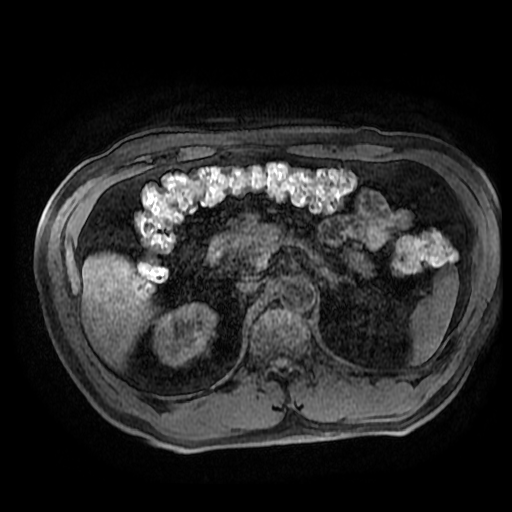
Picture 1: Fat-suppressed T1-weighted MRI, axial slice.
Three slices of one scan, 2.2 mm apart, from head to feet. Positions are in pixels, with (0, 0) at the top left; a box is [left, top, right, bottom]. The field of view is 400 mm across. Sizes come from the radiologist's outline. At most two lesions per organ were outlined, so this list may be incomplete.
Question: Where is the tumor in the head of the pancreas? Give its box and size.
Answer: Box [230, 224, 271, 252], 3.3 × 2.3 cm.
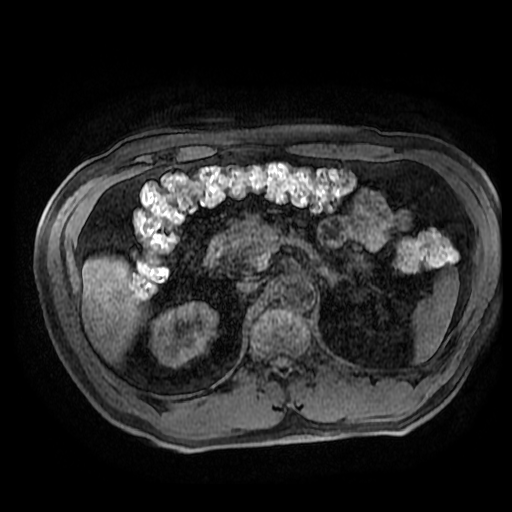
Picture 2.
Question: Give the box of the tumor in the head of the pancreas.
Answer: Box [226, 220, 272, 256], 4.0 cm in long axis.
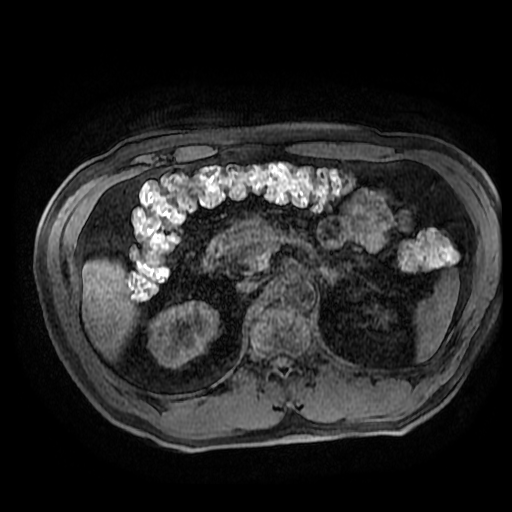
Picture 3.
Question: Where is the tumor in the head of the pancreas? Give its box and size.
Answer: Box [223, 218, 273, 256], 4.2 cm in long axis.
Pathology of the tumor in the head of the pancreas: ductal adenocarcinoma of the pancreas.